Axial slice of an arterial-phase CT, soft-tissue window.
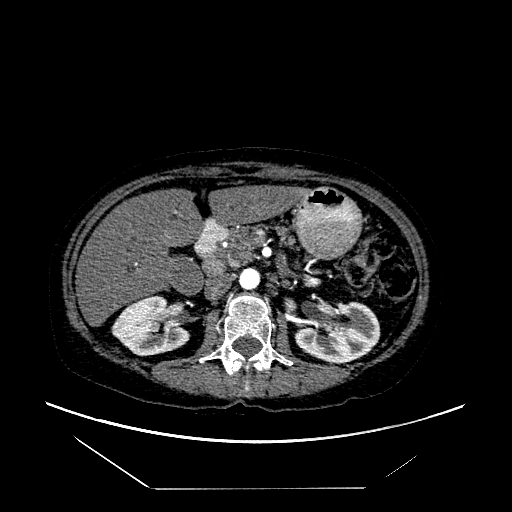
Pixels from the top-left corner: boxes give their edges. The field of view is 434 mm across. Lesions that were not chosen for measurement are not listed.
A tumor in the pancreas is seen (3.6 cm in long axis); box (left=227, top=225, right=256, bottom=266).